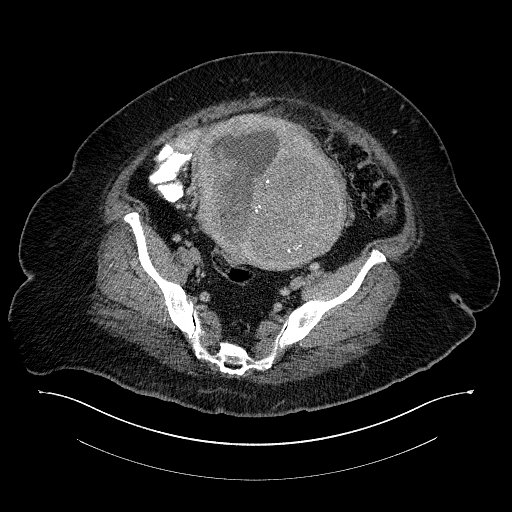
Picture 1: Axial slice of a contrast-enhanced CT, soft-tissue window.
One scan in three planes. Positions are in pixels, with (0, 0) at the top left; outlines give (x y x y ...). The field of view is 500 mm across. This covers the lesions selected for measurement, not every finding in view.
[{"finding": "tumor-bearing uterus", "details": "165 mm in long axis", "outline": "(244 115 272 117 298 127 310 135 333 163 341 177 345 191 345 218 342 230 332 247 316 257 289 269 268 269 248 262 235 263 227 258 204 231 199 211 200 148 206 133 216 125)"}]
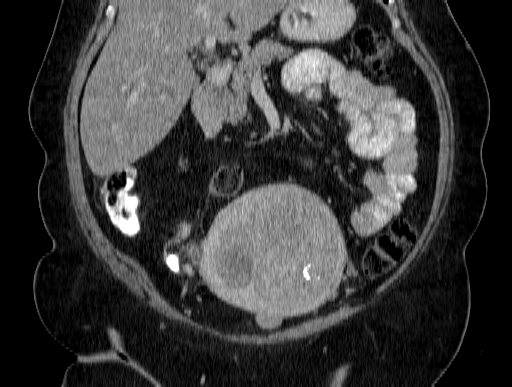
Picture 2: Contrast-enhanced CT, coronal reformat, soft-tissue window (W 350, L 50).
[{"finding": "tumor-bearing uterus", "details": "146 mm in long axis", "outline": "(276 181 288 181 306 188 323 200 345 243 346 256 341 278 329 300 303 315 291 315 282 320 275 328 263 328 258 324 255 314 222 300 211 291 199 266 202 243 218 213 232 200 257 187)"}]
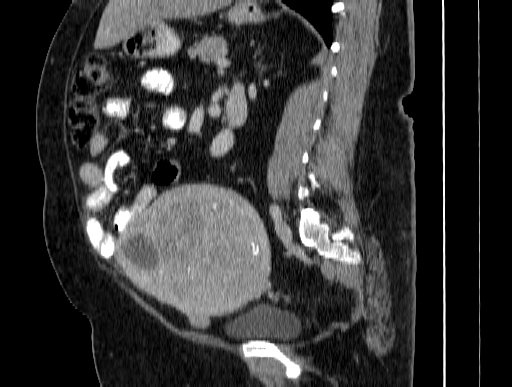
Picture 3: Sagittal reformat of a contrast-enhanced CT, soft-tissue window.
[{"finding": "tumor-bearing uterus", "details": "157 mm in long axis", "outline": "(199 181 227 187 250 203 266 230 271 271 267 277 270 286 269 290 260 292 256 297 225 315 209 317 206 327 195 328 185 314 169 303 151 297 139 287 119 265 114 256 116 243 126 228 160 194 180 184 196 184)"}]
Whole tumor-bearing uterus: 165 × 140 × 144 mm (long axis, short axis, height); volume about 1500 mL.
The tumor in the uterus proved to be endometrioid endometrial carcinoma.